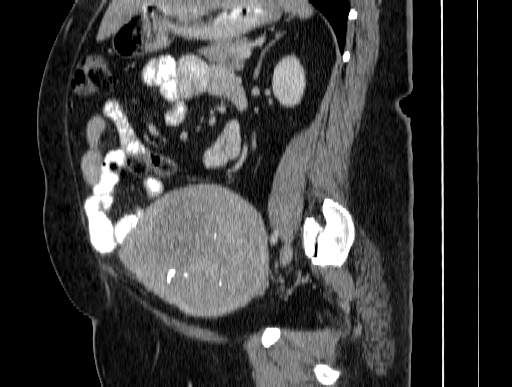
Sagittal reformat of a contrast-enhanced CT, soft-tissue window (W 350, L 50).
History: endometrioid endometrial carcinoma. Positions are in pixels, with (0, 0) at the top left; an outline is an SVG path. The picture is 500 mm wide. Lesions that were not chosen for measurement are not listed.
The picture shows the tumor-bearing uterus, 148 × 131 mm; outline M189 184H218L229 188L258 212L265 229L269 265L267 284L242 306L220 318L188 315L175 304L149 290L119 256L123 243L152 203L163 194Z.